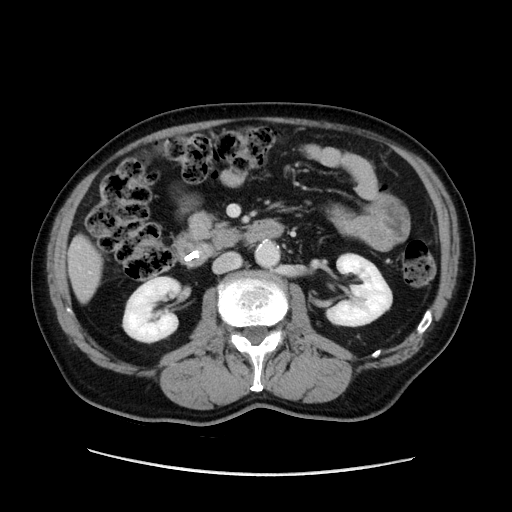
Picture 1: Contrast-enhanced CT, axial slice, soft-tissue window.
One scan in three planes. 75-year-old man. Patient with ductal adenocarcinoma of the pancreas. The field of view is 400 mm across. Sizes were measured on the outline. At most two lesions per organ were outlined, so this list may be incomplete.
- Pancreatic head mass: 2.4 cm in long axis
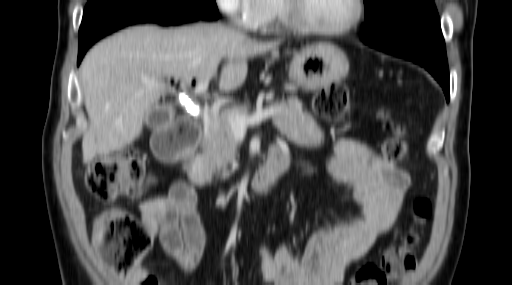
Picture 2: Coronal reformat of a contrast-enhanced CT, soft-tissue window (W 350, L 50).
- Pancreatic head mass: 2.4 × 1.7 cm
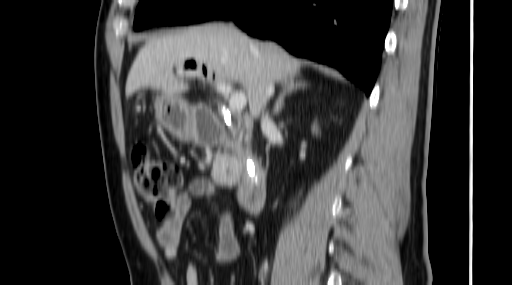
Picture 3: Sagittal reformat of a contrast-enhanced CT, soft-tissue window.
- Pancreatic head mass: 2.7 × 2.0 cm
Whole pancreatic head mass: 2.4 × 1.7 cm across and 2.0 cm from top to bottom; volume about 4.2 mL.